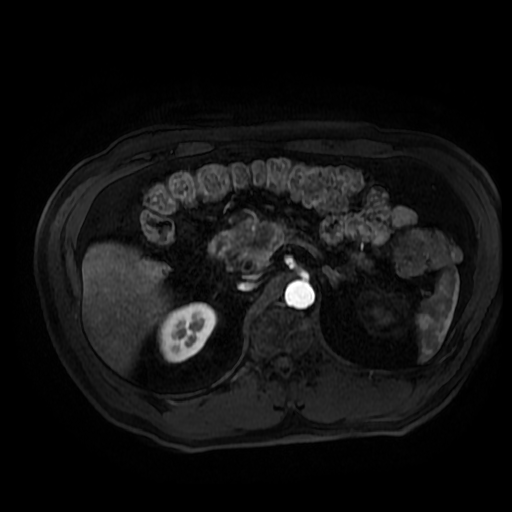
Picture 1: Axial slice of a post-contrast fat-suppressed T1-weighted MRI.
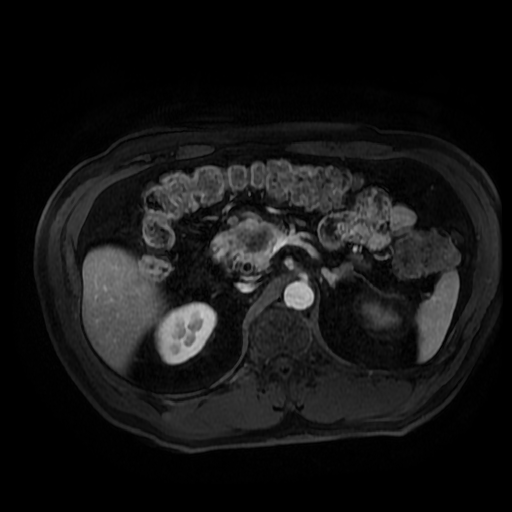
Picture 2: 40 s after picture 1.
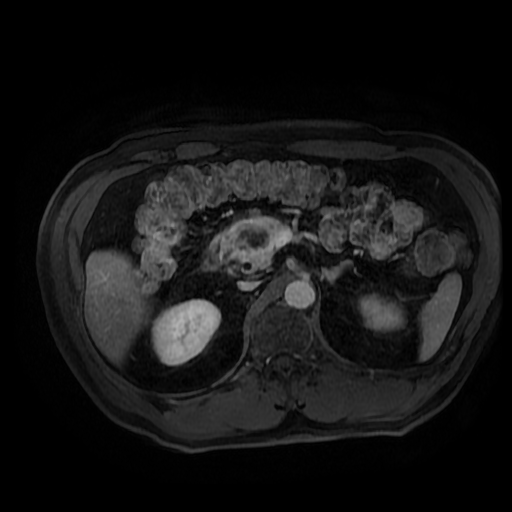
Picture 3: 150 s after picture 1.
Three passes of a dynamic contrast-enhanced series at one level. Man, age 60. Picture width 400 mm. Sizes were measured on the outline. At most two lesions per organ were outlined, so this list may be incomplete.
The picture shows a mass in the head of the pancreas, 38 mm in long axis.
The mass in the head of the pancreas proved to be ductal adenocarcinoma of the pancreas.